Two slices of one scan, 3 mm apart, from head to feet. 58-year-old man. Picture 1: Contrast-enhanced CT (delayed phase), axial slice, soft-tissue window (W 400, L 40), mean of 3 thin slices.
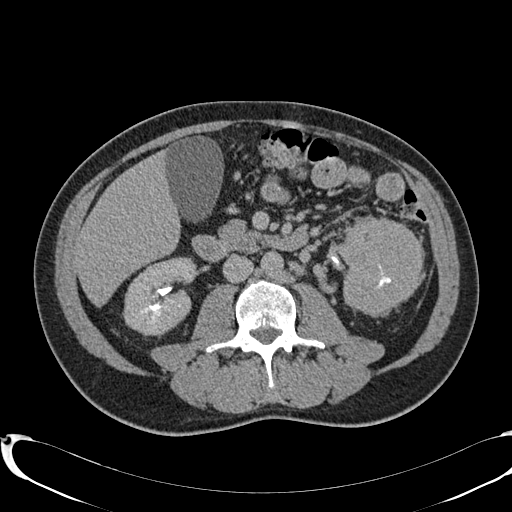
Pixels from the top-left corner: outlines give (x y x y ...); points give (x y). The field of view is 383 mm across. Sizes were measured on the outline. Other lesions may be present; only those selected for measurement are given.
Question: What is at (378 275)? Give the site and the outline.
Answer: Region outlined for the tumor in the left kidney, 75 × 63 mm, averaging 75 HU; outline (370 216 383 216 409 228 417 240 423 258 422 274 413 292 391 310 376 315 356 310 347 301 344 282 348 268 340 253 341 239 348 226).
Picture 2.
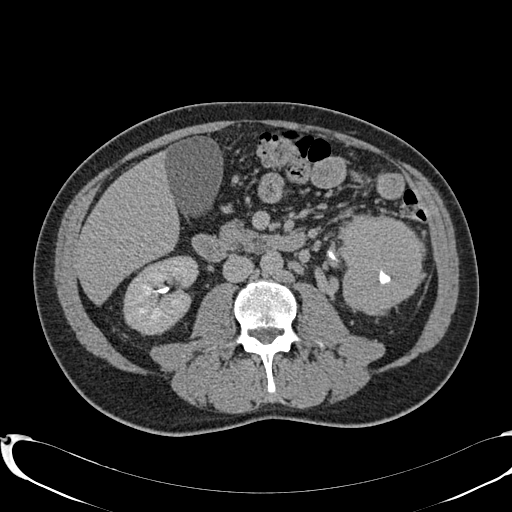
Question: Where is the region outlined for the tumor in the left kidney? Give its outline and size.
Answer: Outline (368 213 382 214 408 226 419 237 425 254 424 268 414 290 394 307 375 314 365 313 345 300 343 281 347 268 339 254 338 234 342 225 350 219), 76 mm in long axis, mean 75 HU.
Pathology of the tumor in the left kidney: clear cell RCC.